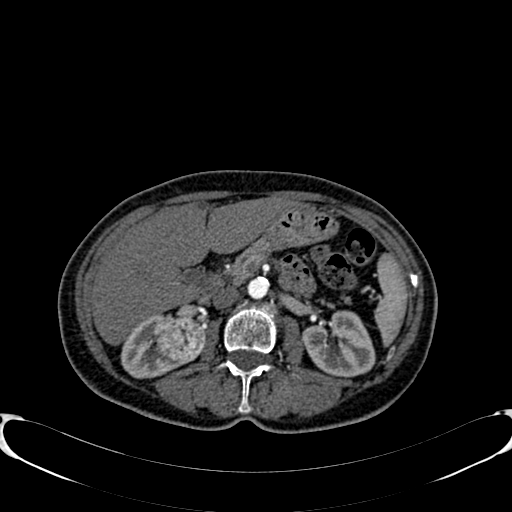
Picture 1: Axial slice of an arterial-phase CT, soft-tissue window (W 450, L 110).
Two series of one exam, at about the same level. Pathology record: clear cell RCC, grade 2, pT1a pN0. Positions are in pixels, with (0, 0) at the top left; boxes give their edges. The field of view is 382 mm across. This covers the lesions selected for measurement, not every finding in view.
FINDINGS: Tumor in the right kidney: 3.9 cm in long axis, about 135 HU; box (left=155, top=318, right=205, bottom=361).
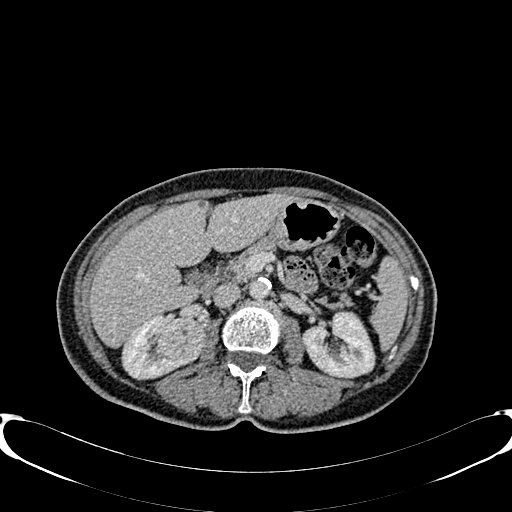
Picture 2: Axial slice of a venous-phase CT, soft-tissue window (W 350, L 50).
FINDINGS: A tumor in the right kidney is seen (3.8 × 3.4 cm, averaging 105 HU); box (left=155, top=317, right=205, bottom=361).
The tumor in the right kidney measures 135 HU on picture 1 (arterial phase) and 105 HU on picture 2 (venous phase).